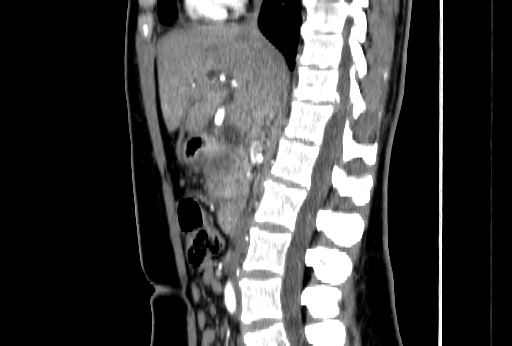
Contrast-enhanced CT (arterial phase), sagittal reformat, soft-tissue window (W 300, L 70).
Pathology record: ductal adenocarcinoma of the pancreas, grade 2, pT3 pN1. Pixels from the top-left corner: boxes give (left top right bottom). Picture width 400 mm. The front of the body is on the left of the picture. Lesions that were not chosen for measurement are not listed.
- Pancreatic head mass: 32 × 22 mm, averaging 60 HU; box (207 147 236 185)